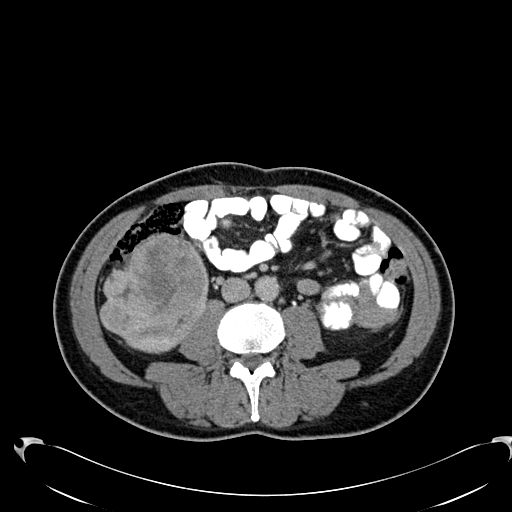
Picture 1: Axial slice of a delayed-phase CT, soft-tissue window (W 350, L 50), mean of 3 thin slices.
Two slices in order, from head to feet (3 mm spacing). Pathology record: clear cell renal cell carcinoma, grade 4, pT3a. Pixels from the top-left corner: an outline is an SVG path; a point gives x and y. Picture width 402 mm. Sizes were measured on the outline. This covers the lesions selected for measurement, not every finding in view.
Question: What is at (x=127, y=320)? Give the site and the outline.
Answer: Outlined region in the right kidney; outline M111 299H119L128 302L140 309L144 318V326L139 331L130 334L111 331L105 327L101 321V307Z.
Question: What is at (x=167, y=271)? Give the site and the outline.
Answer: Mass in the right kidney, 74 × 62 mm, mean 60 HU; outline M157 237L188 242L196 252L205 276L204 292L198 308L169 327L147 326L143 312L127 294L133 254L143 243Z.
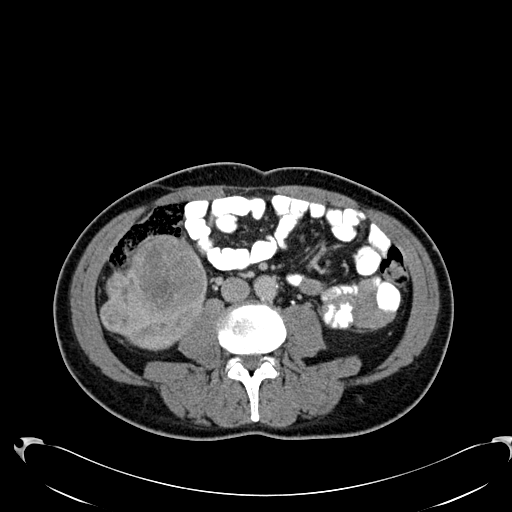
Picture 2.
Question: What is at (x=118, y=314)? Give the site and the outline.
Answer: Outlined region in the right kidney; outline M111 300L125 302L138 311L142 320L139 329L131 333H116L103 324L100 314L101 308L106 302Z.
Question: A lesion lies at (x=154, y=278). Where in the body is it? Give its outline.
Answer: Mass in the right kidney, 72 × 61 mm, about 65 HU; outline M162 238L184 242L196 255L204 275L200 303L193 312L172 323L145 325L140 312L128 298V279L133 259L140 246L149 241Z.